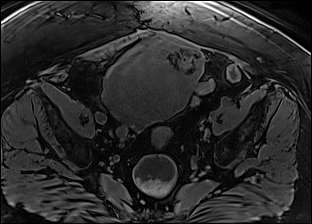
Picture 1: Post-contrast fat-suppressed T1-weighted MRI, axial slice.
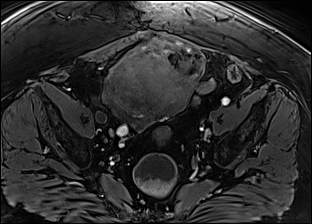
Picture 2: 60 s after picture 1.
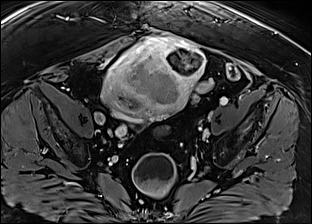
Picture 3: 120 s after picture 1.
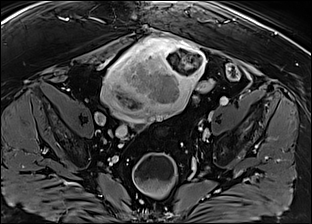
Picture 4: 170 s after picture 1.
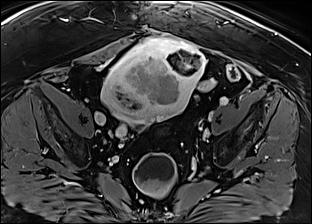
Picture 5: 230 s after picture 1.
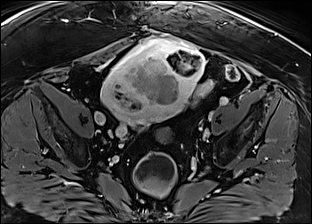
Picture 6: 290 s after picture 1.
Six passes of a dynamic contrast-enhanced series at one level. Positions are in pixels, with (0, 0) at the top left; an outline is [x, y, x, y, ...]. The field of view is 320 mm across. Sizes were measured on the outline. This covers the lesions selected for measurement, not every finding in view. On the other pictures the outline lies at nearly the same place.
FINDINGS: Uterus (wall and tumor together): 11.6 × 8.5 cm; outline [149, 38, 168, 38, 197, 49, 205, 60, 203, 72, 185, 108, 172, 117, 137, 130, 113, 116, 101, 101, 100, 88, 110, 70, 141, 41].
Signal of the uterus (wall and tumor together), relative to picture 1: 1.2× on picture 2, 2.3× on picture 3, 2.4× on picture 4, 2.5× on picture 5 and 2.5× on picture 6.
IMPRESSION: Pathology of the tumor in the uterus: endometrioid endometrial carcinoma.